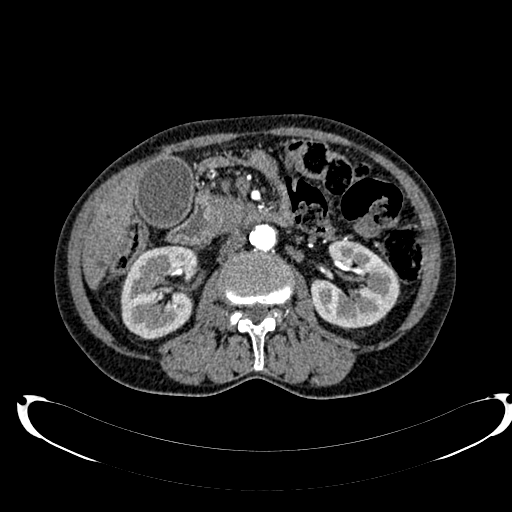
Picture 1: Axial slice of a contrast-enhanced CT, soft-tissue window (W 350, L 50).
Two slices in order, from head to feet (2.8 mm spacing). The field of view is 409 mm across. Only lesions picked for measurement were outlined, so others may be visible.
Tumor in the head of the pancreas: 26 mm in long axis, about 55 HU.
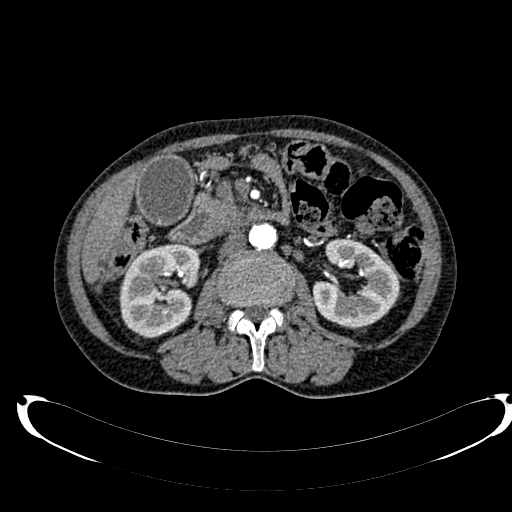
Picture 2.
Edge of the tumor in the head of the pancreas: 21 mm in long axis.
Pathology of the tumor in the head of the pancreas: pancreatic ductal adenocarcinoma.